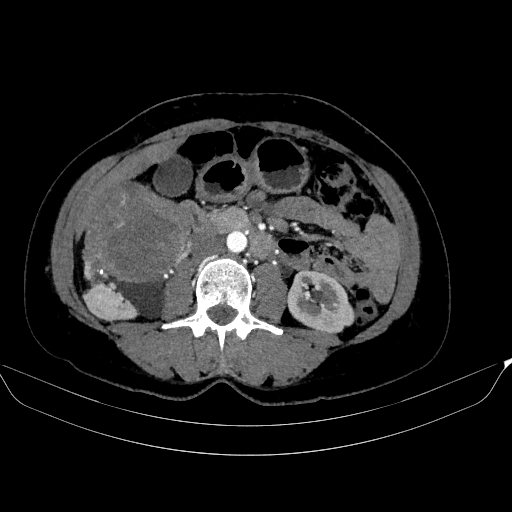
Picture 1: Axial slice of a contrast-enhanced CT (arterial phase), soft-tissue window (W 300, L 70).
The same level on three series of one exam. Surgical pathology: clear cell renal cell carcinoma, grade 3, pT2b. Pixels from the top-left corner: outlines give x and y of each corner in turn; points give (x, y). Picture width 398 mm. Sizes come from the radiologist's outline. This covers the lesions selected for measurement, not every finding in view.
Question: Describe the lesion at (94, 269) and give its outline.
Answer: Outer part of the lesion in the right kidney, 20 × 11 mm; <outline>91 257 97 257 104 264 109 274 107 278 91 270 89 265</outline>.
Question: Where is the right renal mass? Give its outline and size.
Answer: <outline>126 181 145 185 159 196 182 207 189 219 188 236 176 261 156 277 137 283 118 279 103 260 87 248 85 241 86 224 97 200 111 187</outline>, 83 × 80 mm, averaging 45 HU.
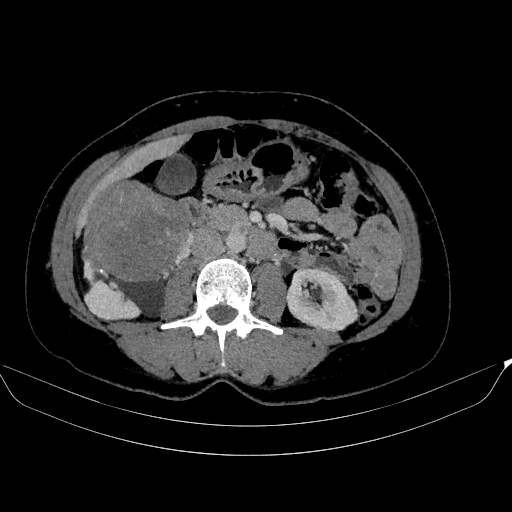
Picture 2: Venous-phase CT, axial slice, soft-tissue window (W 300, L 70).
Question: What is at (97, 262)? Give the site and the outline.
Answer: Outer part of the lesion in the right kidney, 16 × 7 mm; <outline>92 256 98 259 103 267 103 273 96 271 92 268 89 257</outline>.
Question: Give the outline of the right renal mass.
Answer: <outline>113 182 138 182 174 201 187 214 189 225 185 243 171 265 156 277 146 280 119 277 108 271 85 243 84 227 89 208 96 194</outline>, 83 mm in long axis, about 50 HU.
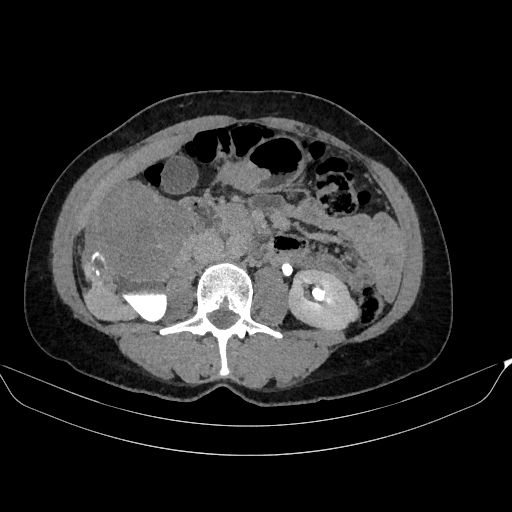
Picture 3: Axial slice of a delayed-phase CT, soft-tissue window (W 350, L 50).
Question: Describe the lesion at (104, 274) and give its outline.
Answer: Edge of the lesion in the right kidney, 27 mm in long axis; <outline>95 252 99 253 113 272 113 278 112 281 108 282 95 277 90 273 88 268 88 262 92 253</outline>.
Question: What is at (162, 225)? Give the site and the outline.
Answer: Right renal mass, 82 mm in long axis, averaging 45 HU; <outline>118 183 140 183 179 204 189 218 191 235 187 247 169 270 154 279 136 281 119 275 88 240 86 228 90 215 107 191</outline>.
Mean attenuation of the right renal mass: 45 HU on picture 1 (arterial phase), 50 HU on picture 2 (venous phase) and 45 HU on picture 3 (delayed phase).